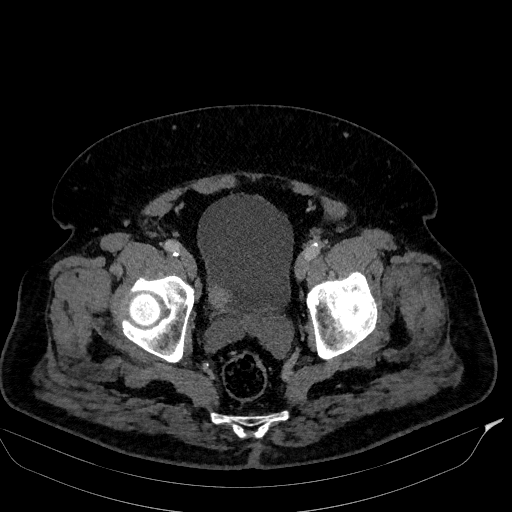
Picture 1: Axial slice of a venous-phase CT, soft-tissue window (W 400, L 90).
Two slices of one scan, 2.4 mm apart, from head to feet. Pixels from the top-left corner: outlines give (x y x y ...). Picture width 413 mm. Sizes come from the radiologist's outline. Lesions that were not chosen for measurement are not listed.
A bladder lesion is seen (19 × 18 mm, mean 55 HU); outline (216 286 227 289 230 291 231 296 230 302 223 307 220 308 216 308 212 306 209 297 209 291 212 287).
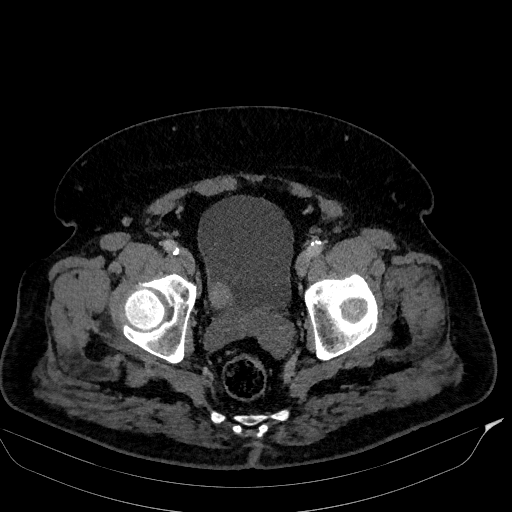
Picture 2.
Bladder lesion: 21 × 18 mm, about 55 HU; outline (216 283 224 284 228 288 231 295 231 301 225 306 220 308 214 308 212 305 209 298 209 291 211 287).